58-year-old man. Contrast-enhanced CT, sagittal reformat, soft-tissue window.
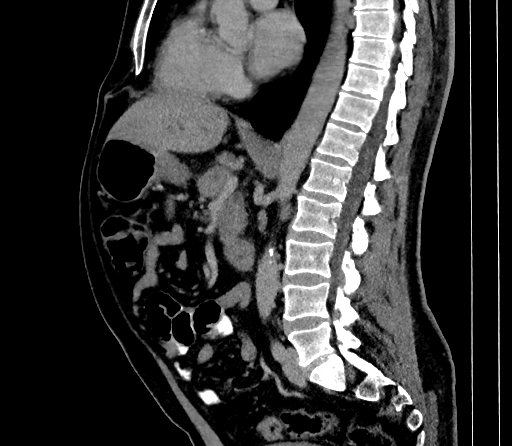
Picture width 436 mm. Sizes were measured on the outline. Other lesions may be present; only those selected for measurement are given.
FINDINGS: A pancreatic head mass is seen (19 mm in long axis).
IMPRESSION: Tissue diagnosis of the pancreatic head mass: ductal adenocarcinoma of the pancreas.